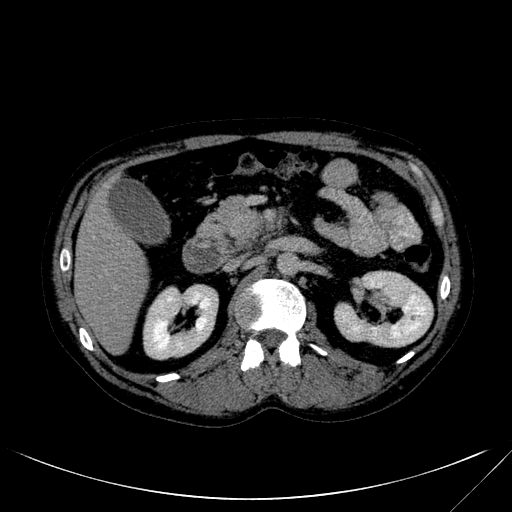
Axial slice of a contrast-enhanced CT, soft-tissue window (W 300, L 70).
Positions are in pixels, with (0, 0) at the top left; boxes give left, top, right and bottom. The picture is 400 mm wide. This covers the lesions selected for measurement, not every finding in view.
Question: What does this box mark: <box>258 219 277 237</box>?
Answer: Tumor in the head of the pancreas, 16 × 13 mm, averaging 25 HU.
Pathology of the tumor in the head of the pancreas: ductal adenocarcinoma of the pancreas.